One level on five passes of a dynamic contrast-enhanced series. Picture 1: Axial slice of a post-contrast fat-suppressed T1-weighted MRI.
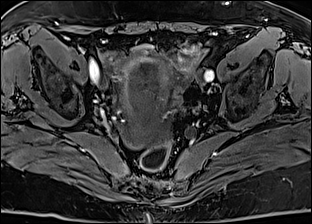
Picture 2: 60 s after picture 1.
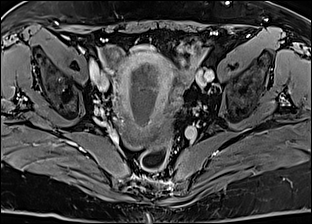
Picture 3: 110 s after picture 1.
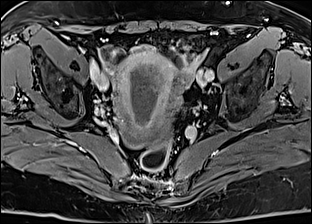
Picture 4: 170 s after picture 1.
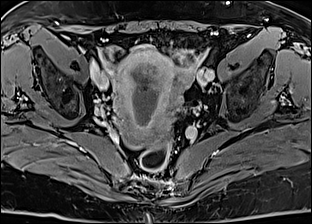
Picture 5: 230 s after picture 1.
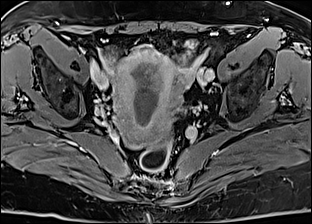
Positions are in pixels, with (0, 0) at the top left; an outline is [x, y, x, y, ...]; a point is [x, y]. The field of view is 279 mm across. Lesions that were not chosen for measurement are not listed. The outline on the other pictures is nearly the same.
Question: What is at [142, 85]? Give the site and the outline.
Answer: Uterus with the tumor inside it, 7.6 × 5.0 cm; outline [150, 48, 172, 61, 173, 73, 163, 107, 155, 124, 149, 130, 139, 132, 132, 127, 130, 115, 121, 101, 118, 64, 133, 50].
Compared with picture 1, the uterus with the tumor inside it has a signal of 1.5× on picture 2, 1.6× on picture 3, 1.6× on picture 4 and 1.6× on picture 5.
Pathology of the tumor in the uterus: endometrial carcinoma, endometrioid type.